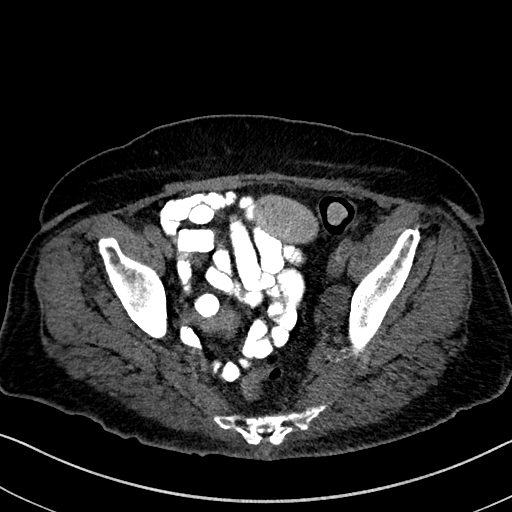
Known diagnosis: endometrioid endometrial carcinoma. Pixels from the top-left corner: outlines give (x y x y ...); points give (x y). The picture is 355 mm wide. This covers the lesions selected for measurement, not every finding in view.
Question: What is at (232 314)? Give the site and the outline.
Answer: Outer part of the uterus, 3.2 cm in long axis; outline (230 309 238 312 240 317 239 323 233 335 229 338 221 334 213 334 199 328 194 320 196 316 200 316 204 319 211 319 223 311).
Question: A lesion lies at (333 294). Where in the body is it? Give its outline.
Answer: Left iliac lymph node, 1.9 cm in short axis; outline (341 283 347 285 348 288 347 310 346 313 342 319 338 320 333 320 328 318 325 313 321 302 321 297 322 292 327 287 333 284).
Axial slice of a CT, soft-tissue window (W 450, L 110).